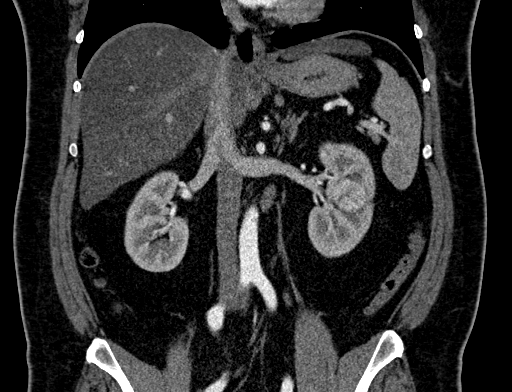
TECHNIQUE: Coronal reformat of a contrast-enhanced CT, soft-tissue window (W 400, L 90).
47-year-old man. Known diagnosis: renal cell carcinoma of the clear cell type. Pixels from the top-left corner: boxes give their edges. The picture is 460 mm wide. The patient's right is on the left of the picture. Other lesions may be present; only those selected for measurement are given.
FINDINGS: A mass in the left kidney is seen (30 × 27 mm); box (left=332, top=180, right=365, bottom=209).